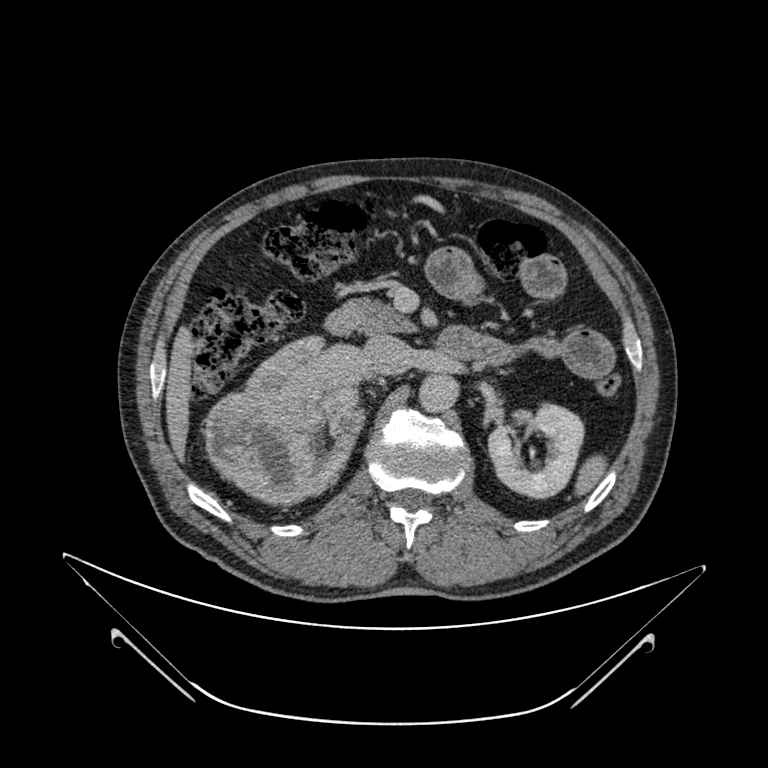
Venous-phase CT, axial slice, soft-tissue window (W 400, L 50).
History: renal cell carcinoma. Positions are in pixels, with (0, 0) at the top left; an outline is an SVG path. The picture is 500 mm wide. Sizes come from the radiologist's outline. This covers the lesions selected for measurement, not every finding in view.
- Outlined region in the right kidney: 12.0 × 8.7 cm, about 70 HU; outline M311 335L322 336L325 340L322 349L325 352L337 343L349 344L362 353L364 361L363 374L356 391L364 408V419L352 452L335 483L317 495L288 505L267 503L238 488L224 476L209 451L206 418L209 411L222 398L245 389L269 355L295 340Z